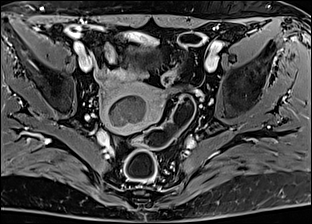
Picture 1: Axial slice of a post-contrast fat-suppressed T1-weighted MRI. 279 mm wide.
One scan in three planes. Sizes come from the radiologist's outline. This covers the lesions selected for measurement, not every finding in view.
FINDINGS: The picture shows the uterus with the tumor inside it, 56 mm in long axis.
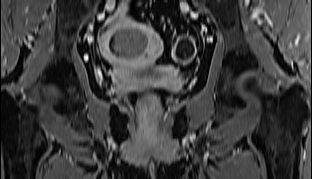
Picture 2: Coronal reformat of a post-contrast fat-suppressed T1-weighted MRI. 279 mm wide.
FINDINGS: The picture shows the uterus with the tumor inside it, 56 mm in long axis.
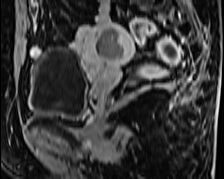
Picture 3: Sagittal reformat of a post-contrast fat-suppressed T1-weighted MRI. 200 mm wide.
FINDINGS: Uterus with the tumor inside it: 48 × 46 mm.
Over the whole scan the uterus with the tumor inside it measures 58 × 44 × 46 mm (long axis, short axis, height), about 56 mL.
IMPRESSION: Pathology of the tumor in the uterus: endometrioid adenocarcinoma of the endometrium.